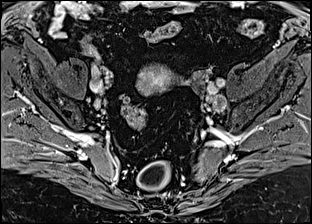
Picture 1: Post-contrast fat-suppressed T1-weighted MRI, axial slice.
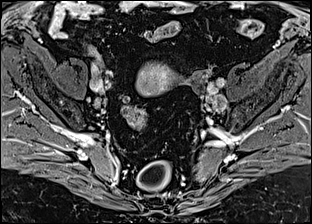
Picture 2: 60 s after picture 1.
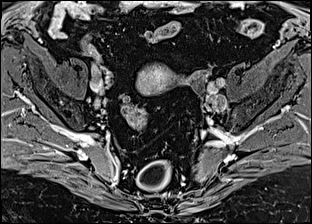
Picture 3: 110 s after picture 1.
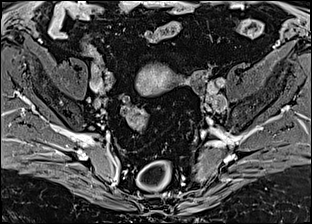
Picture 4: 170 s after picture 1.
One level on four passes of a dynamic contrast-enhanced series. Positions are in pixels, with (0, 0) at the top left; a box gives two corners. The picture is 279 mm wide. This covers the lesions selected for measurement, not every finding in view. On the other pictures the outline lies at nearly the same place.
The edge of the uterus is seen (4.6 × 3.0 cm); box x1=135 y1=61 x2=186 y2=96. The picture shows a left iliac lymph node, 1.7 × 1.4 cm; box x1=212 y1=93 x2=226 y2=111.